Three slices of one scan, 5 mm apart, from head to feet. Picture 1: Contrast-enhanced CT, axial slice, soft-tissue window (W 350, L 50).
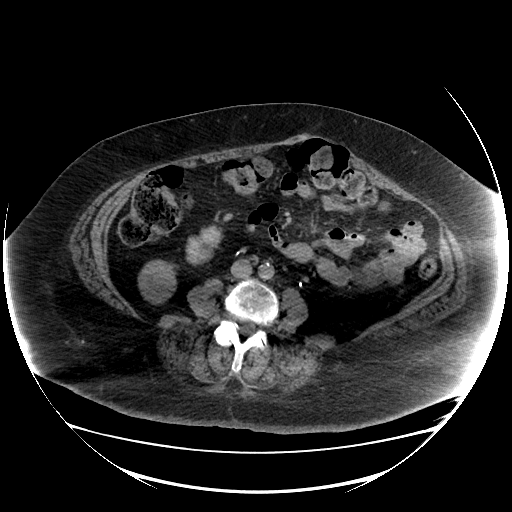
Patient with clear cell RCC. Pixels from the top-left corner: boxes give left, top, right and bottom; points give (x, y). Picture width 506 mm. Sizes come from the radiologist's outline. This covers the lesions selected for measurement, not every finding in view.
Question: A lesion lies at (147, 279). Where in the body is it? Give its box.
Answer: Right renal mass, 46 × 39 mm; <box>137 259 176 304</box>.
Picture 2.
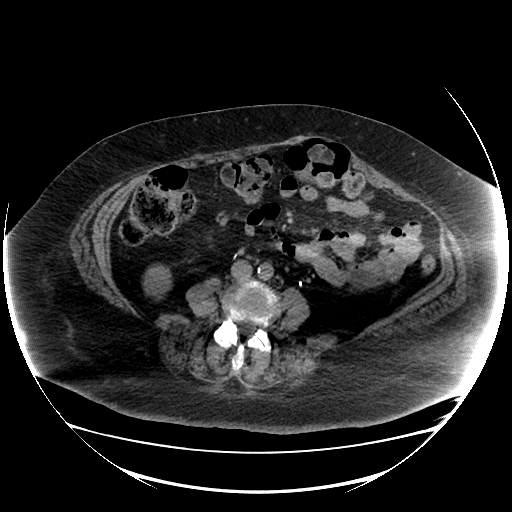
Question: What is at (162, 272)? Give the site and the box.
Answer: Right renal mass, 37 mm in long axis; <box>141 263 172 299</box>.
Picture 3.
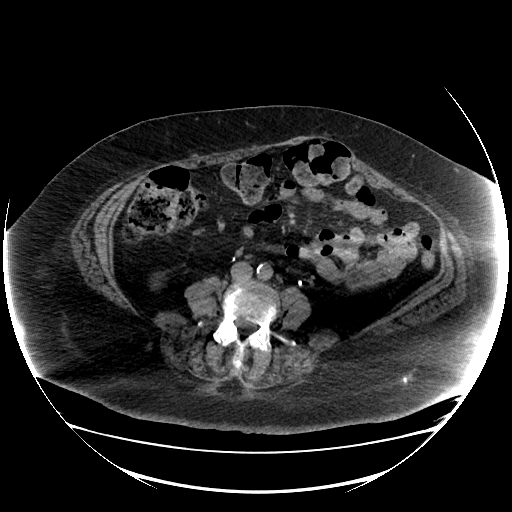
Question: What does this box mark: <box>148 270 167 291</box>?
Answer: Outer part of the right renal mass, 24 × 18 mm.